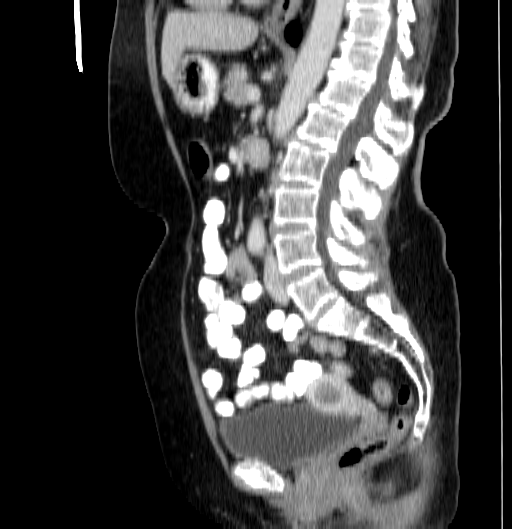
Sagittal reformat of a CT, soft-tissue window.
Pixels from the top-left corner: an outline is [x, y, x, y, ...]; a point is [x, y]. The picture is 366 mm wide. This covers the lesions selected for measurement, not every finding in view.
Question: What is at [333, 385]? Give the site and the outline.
Answer: Outlined region in the uterus, 64 × 29 mm; outline [326, 374, 342, 378, 358, 395, 359, 401, 352, 404, 350, 410, 378, 411, 387, 421, 387, 427, 374, 436, 359, 436, 356, 433, 364, 416, 327, 415, 316, 410, 305, 397, 307, 390, 315, 379].
Pathology of the tumor in the uterus: endometrioid endometrial carcinoma.